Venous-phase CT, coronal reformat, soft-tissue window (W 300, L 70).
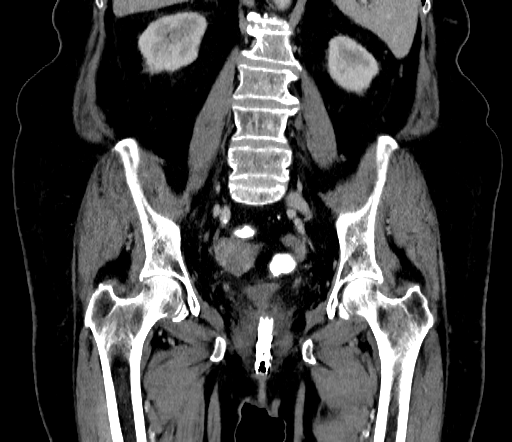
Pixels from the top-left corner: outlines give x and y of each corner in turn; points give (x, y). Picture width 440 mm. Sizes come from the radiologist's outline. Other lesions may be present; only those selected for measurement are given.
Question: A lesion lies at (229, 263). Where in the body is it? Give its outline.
Answer: Uterine tumor, 28 mm in long axis; <outline>237 246 246 246 247 247 245 248 242 253 251 261 247 264 248 270 241 275 232 275 223 264 228 257 224 254</outline>.
The uterine tumor proved to be endometrioid endometrial carcinoma.